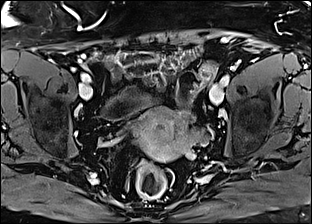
TECHNIQUE: Axial slice of a post-contrast fat-suppressed T1-weighted MRI.
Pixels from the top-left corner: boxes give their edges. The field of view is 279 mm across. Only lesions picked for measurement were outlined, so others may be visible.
FINDINGS: The uterus (wall and tumor together) is seen (5.3 cm in long axis); box (left=133, top=107, right=188, bottom=162).
IMPRESSION: Pathology of the tumor in the uterus: endometrioid adenocarcinoma of the endometrium.